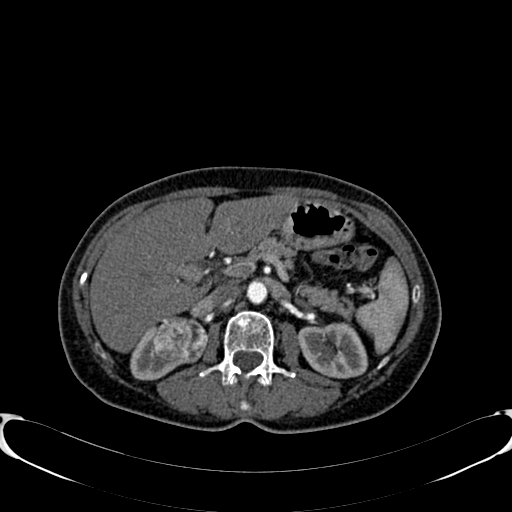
Picture 1: Axial slice of a contrast-enhanced CT (arterial phase), soft-tissue window (W 450, L 110).
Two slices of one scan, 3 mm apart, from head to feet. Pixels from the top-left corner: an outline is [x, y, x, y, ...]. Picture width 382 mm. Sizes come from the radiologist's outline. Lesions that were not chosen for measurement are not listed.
FINDINGS: Tumor in the right kidney: 4.2 cm in long axis; outline [183, 316, 197, 322, 206, 330, 207, 338, 196, 360, 167, 362, 156, 356, 153, 337, 166, 320].
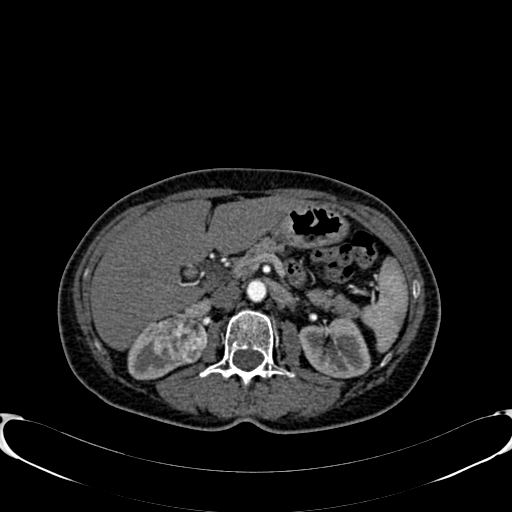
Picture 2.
FINDINGS: The picture shows a tumor in the right kidney, 4.1 × 3.4 cm; outline [174, 319, 192, 319, 199, 323, 207, 341, 193, 362, 165, 360, 158, 357, 154, 350, 154, 339, 160, 325].
IMPRESSION: Tissue diagnosis of the tumor in the right kidney: clear cell renal cell carcinoma.